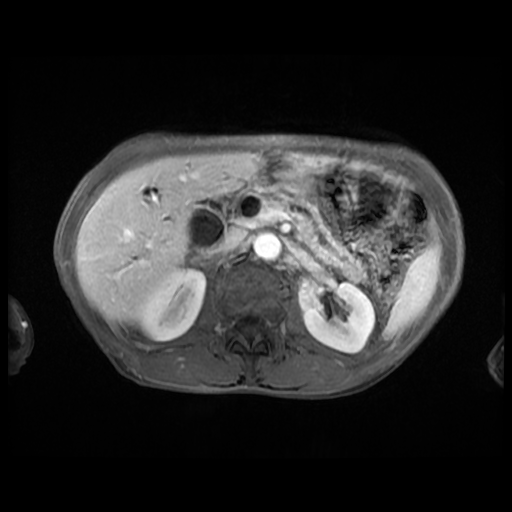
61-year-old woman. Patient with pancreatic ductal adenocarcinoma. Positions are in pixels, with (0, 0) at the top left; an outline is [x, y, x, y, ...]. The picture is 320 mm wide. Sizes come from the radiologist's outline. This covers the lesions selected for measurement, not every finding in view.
- Region outlined as the pancreatic duct: 5.3 × 0.7 cm; outline [294, 202, 308, 207, 329, 242, 339, 252, 349, 256, 349, 261, 341, 261, 322, 248, 309, 221, 301, 214, 289, 211, 288, 203]
Axial slice of a post-contrast fat-suppressed T1-weighted MRI.